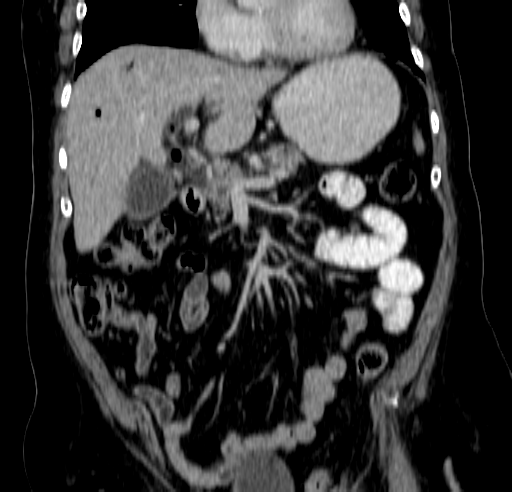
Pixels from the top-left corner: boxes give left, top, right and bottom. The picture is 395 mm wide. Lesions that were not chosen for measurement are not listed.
The region outlined as the pancreatic duct (part 1 of 2) is seen; <box>216 181 230 199</box>. The picture shows the region outlined as the pancreatic duct (part 2 of 2), <box>274 142 300 158</box>.
Coronal reformat of a contrast-enhanced CT, soft-tissue window (W 300, L 70).